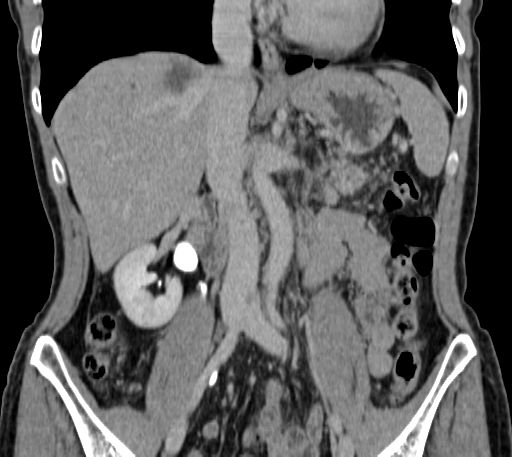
Coronal reformat of a contrast-enhanced CT, soft-tissue window (W 360, L 60).
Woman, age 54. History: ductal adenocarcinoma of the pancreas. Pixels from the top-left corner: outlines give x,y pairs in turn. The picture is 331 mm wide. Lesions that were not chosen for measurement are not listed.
[{"finding": "hepatic mass", "details": "34 × 27 mm, mean 45 HU", "outline": "(166,53,178,53,200,63,204,70,197,82,191,85,186,94,169,94,167,91,158,87,157,84,154,82,152,74,157,66,154,61)"}]